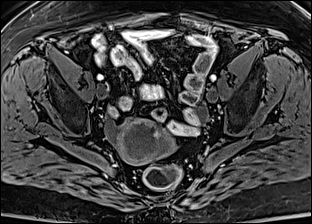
Picture 1: Post-contrast fat-suppressed T1-weighted MRI, axial slice.
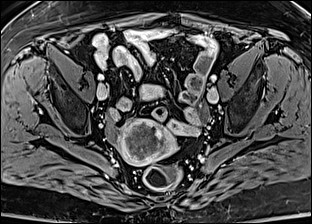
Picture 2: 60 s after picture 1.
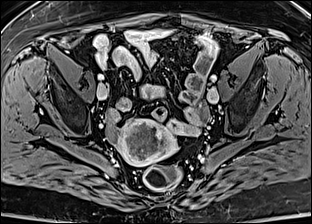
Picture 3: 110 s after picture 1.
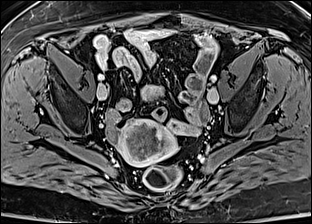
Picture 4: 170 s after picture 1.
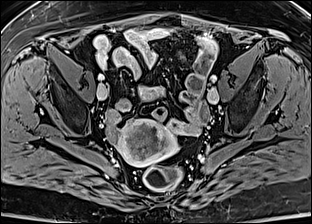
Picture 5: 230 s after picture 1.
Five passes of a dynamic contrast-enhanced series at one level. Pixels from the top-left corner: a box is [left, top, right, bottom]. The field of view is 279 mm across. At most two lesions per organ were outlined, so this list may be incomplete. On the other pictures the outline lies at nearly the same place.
Uterus with the tumor inside it: 5.5 cm in long axis; box [118, 119, 177, 166].
Signal of the uterus with the tumor inside it, relative to picture 1: 1.5× on picture 2, 1.6× on picture 3, 1.6× on picture 4 and 1.6× on picture 5.
Pathology of the tumor in the uterus: endometrioid adenocarcinoma of the endometrium.